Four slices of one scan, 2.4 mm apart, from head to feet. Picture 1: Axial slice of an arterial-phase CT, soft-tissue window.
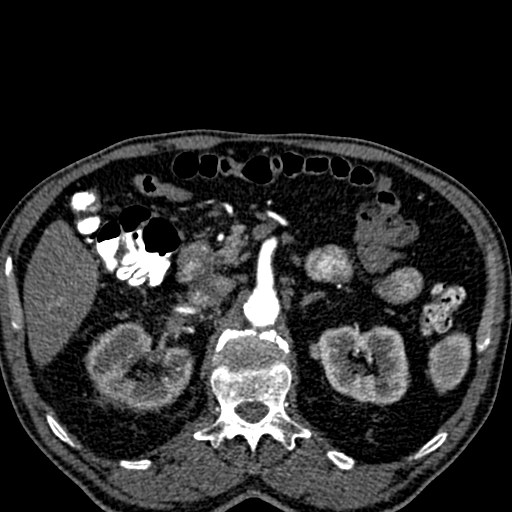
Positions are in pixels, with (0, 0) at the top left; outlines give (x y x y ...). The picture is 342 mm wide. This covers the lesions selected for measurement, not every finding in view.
Outer part of the outlined region in the right kidney (part 1 of 2): 38 × 17 mm; outline (125 329 135 330 137 333 137 341 134 349 109 372 97 373 94 369 93 362 103 342 117 331). Outer part of the outlined region in the right kidney (part 2 of 2): 15 mm in long axis; outline (175 312 181 313 186 318 182 328 176 331 170 330 166 325 167 318).
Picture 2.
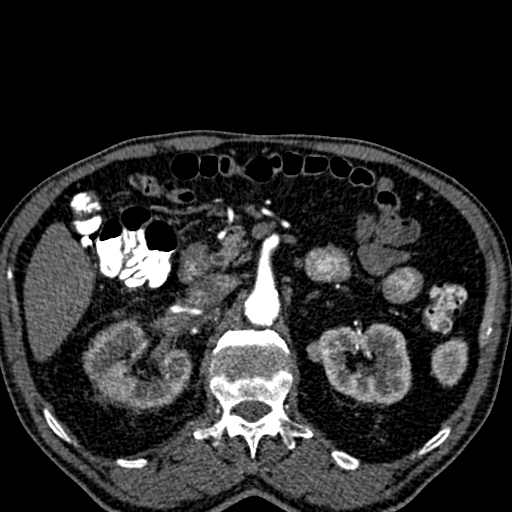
The picture shows the outer part of the outlined region in the right kidney (part 1 of 2), 40 mm in long axis; outline (131 328 136 330 138 335 138 344 126 350 110 371 102 374 97 374 93 371 90 365 91 357 103 341 121 329). Outer part of the outlined region in the right kidney (part 2 of 2): 23 × 11 mm; outline (174 313 187 314 192 320 189 326 182 329 168 330 161 328 159 323 163 316).
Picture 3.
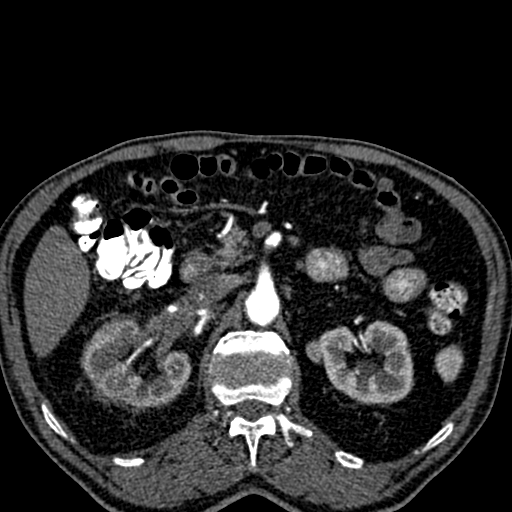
The picture shows the edge of the outlined region in the right kidney, 62 mm in long axis; outline (165 314 168 324 163 336 148 339 123 352 117 359 117 369 121 374 119 382 112 385 103 384 100 376 90 366 90 354 105 345 121 328 127 325 144 325 153 315).
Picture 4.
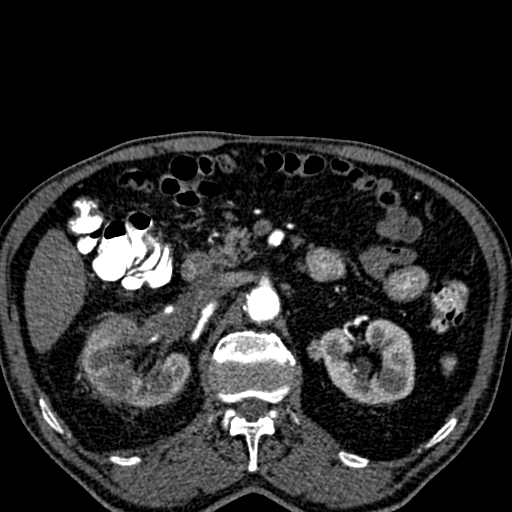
The outlined region in the right kidney is seen (84 × 37 mm); outline (188 296 194 298 195 322 188 331 174 337 128 344 115 353 113 359 119 369 132 377 132 389 123 395 109 392 104 384 103 372 90 367 89 357 107 344 109 324 126 321 142 326 152 317 170 313 180 298).